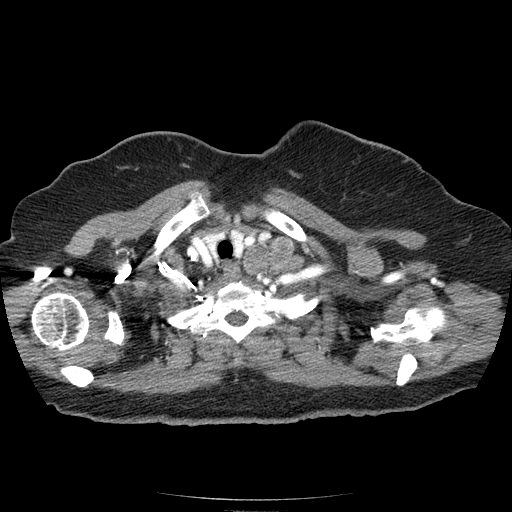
Picture 1: CT, axial slice, soft-tissue window (W 400, L 40).
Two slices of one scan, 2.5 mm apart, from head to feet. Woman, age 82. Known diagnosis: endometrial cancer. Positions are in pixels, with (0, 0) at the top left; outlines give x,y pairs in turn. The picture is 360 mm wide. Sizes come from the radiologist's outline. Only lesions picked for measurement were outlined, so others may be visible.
Left cervical lymph node (no. 1): 2.1 × 1.8 cm, averaging 70 HU; outline (259,245,266,248,270,261,269,266,264,270,256,274,252,274,245,269,243,259,249,249). Left cervical lymph node (no. 2): 2.8 × 1.5 cm, about 75 HU; outline (276,236,289,237,290,258,286,264,273,272,271,269,271,252,273,241).
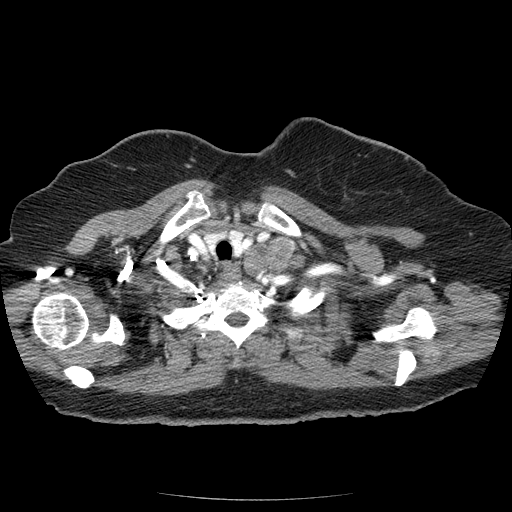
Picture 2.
A left cervical lymph node (no. 1) is seen (2.2 × 1.7 cm, mean 70 HU); outline (260,245,265,247,268,254,268,262,267,266,252,275,247,273,243,267,242,263,243,258,247,252,254,247). A left cervical lymph node (no. 2) is seen (1.7 cm in short axis, about 80 HU); outline (278,237,288,238,291,240,294,246,292,254,280,270,273,271,270,258,270,245).